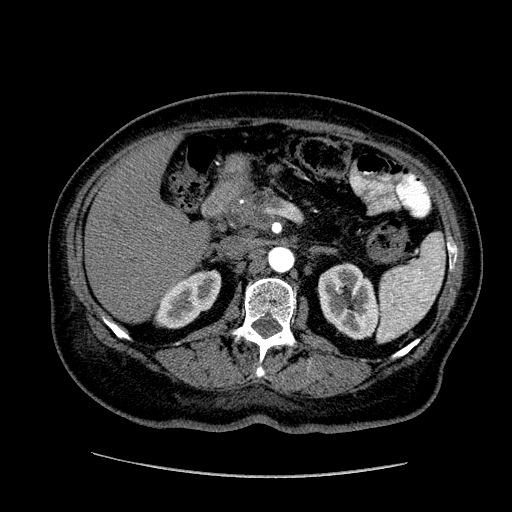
Picture 1: Axial slice of a contrast-enhanced CT, soft-tissue window (W 300, L 70).
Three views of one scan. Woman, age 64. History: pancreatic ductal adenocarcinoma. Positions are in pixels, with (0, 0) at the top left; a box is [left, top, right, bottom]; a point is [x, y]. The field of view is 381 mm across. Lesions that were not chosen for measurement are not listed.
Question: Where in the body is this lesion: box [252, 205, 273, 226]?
Answer: Mass in the head of the pancreas, 19 × 13 mm, mean 35 HU.
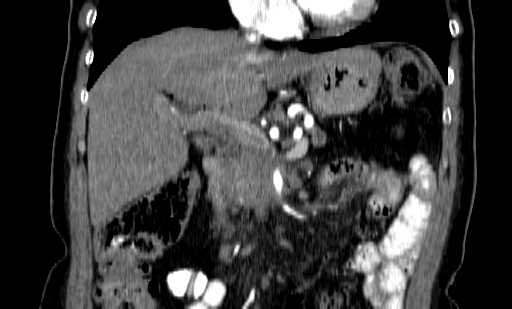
Picture 2: Coronal reformat of a contrast-enhanced CT, soft-tissue window (W 300, L 70).
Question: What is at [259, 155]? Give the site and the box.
Answer: Mass in the head of the pancreas, 18 mm in long axis, mean 35 HU; box [250, 151, 274, 160].
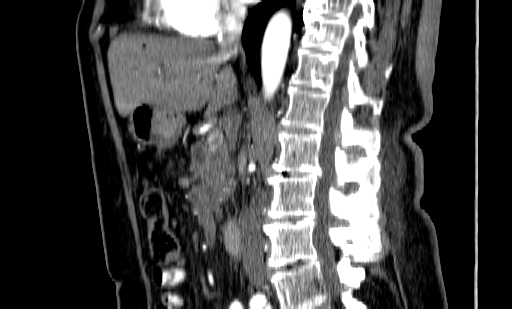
Picture 3: Sagittal reformat of a contrast-enhanced CT, soft-tissue window (W 300, L 70).
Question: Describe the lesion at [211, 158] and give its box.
Answer: Mass in the head of the pancreas, 15 × 7 mm, about 35 HU; box [206, 151, 225, 160].
In three dimensions the mass in the head of the pancreas is 20 × 13 mm across and 8 mm from top to bottom, with a volume near 1.0 mL.